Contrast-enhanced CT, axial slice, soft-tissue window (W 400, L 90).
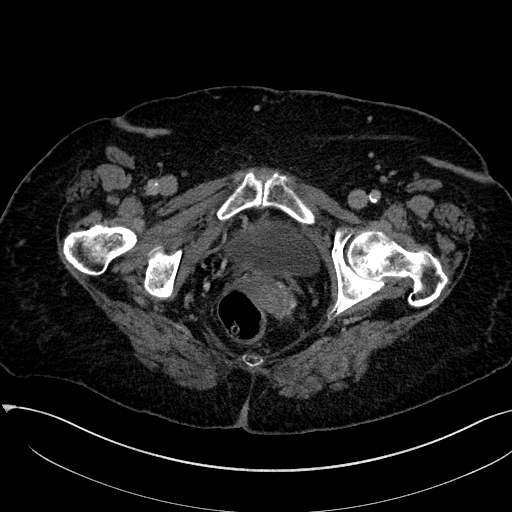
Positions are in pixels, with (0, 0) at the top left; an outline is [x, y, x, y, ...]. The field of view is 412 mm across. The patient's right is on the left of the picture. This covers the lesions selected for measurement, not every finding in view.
The tumor-bearing uterus is seen (4.9 × 2.6 cm, about 40 HU); outline [252, 273, 264, 273, 277, 279, 292, 291, 295, 307, 283, 317, 272, 315, 240, 286, 242, 279].
Tissue diagnosis of the tumor in the uterus: endometrioid adenocarcinoma of the endometrium.